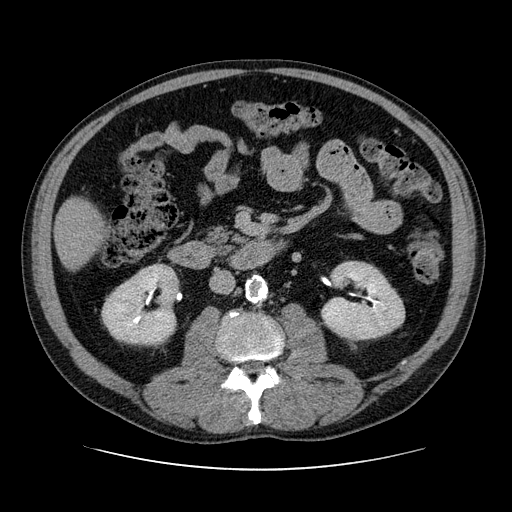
Picture 1: Contrast-enhanced CT (delayed phase), axial slice, soft-tissue window (W 350, L 50).
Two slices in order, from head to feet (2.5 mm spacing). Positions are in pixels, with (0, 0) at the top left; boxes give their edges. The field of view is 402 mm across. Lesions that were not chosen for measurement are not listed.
Measured lesion:
- Right renal lesion: 10 × 9 mm, averaging 90 HU; box (left=167, top=279, right=178, bottom=290)
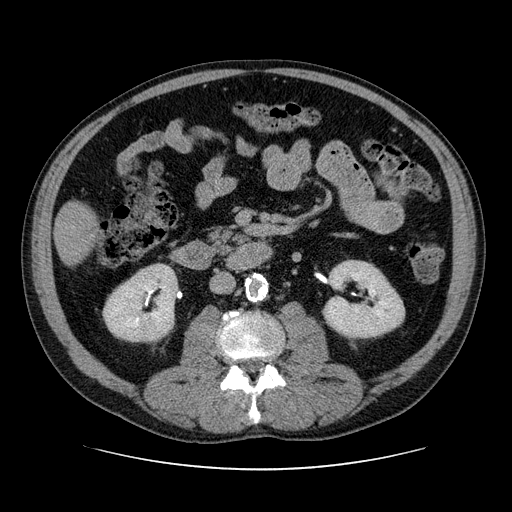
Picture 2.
- Edge of the right renal lesion: 7 × 7 mm; box (left=168, top=282, right=176, bottom=289)